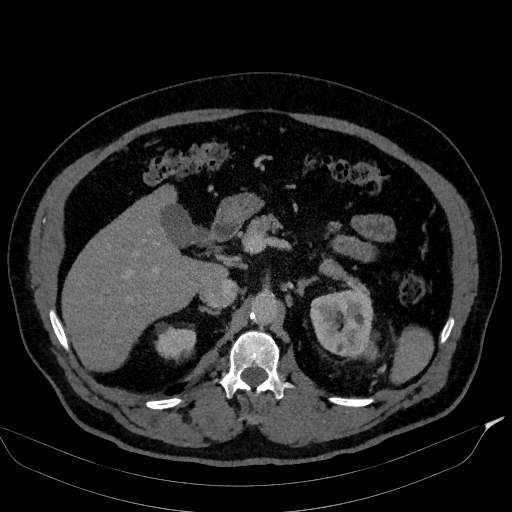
Picture 1: Contrast-enhanced CT (venous phase), axial slice, soft-tissue window (W 400, L 90).
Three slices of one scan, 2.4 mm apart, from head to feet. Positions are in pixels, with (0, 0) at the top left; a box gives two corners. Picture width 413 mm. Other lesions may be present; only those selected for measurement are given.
- Outer part of the mass in the left kidney: 26 × 14 mm; box x1=362 y1=330 x2=381 y2=360
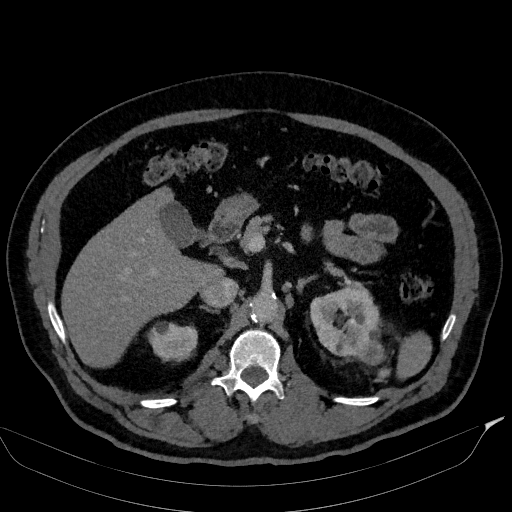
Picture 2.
- Outer part of the mass in the left kidney: 38 × 24 mm; box x1=356 y1=319 x2=386 y2=365
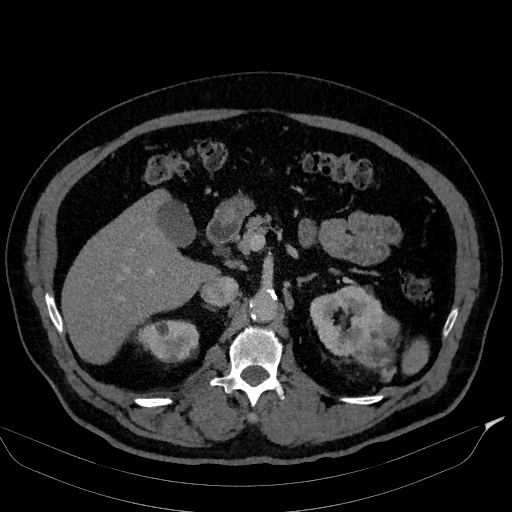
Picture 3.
- Mass in the left kidney: 54 × 34 mm, averaging 65 HU; box x1=353 y1=304 x2=399 y2=369
The mass in the left kidney proved to be clear cell RCC.